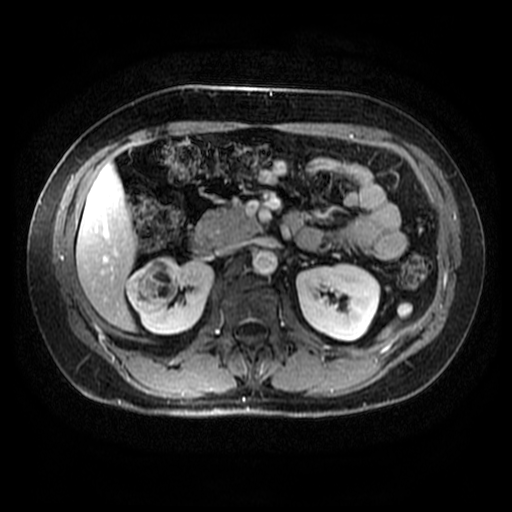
Picture 1: Axial slice of a post-contrast fat-suppressed T1-weighted MRI.
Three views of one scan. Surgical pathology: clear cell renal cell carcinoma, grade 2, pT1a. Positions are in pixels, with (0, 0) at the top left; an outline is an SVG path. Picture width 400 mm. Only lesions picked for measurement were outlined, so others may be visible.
A right renal mass is seen (4.5 × 3.7 cm); outline M155 259H168L172 262L175 269V295L169 302L157 309L147 311L141 309L130 296L128 283L131 276Z.
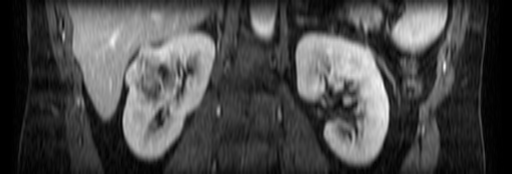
Picture 2: Post-contrast fat-suppressed T1-weighted MRI, coronal reformat.
The picture shows a right renal mass, 4.7 × 3.9 cm; outline M142 44H150L175 64L177 80L175 89L163 99L143 101L138 90L128 80L129 67Z.
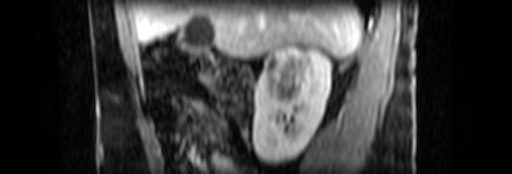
Picture 3: Sagittal reformat of a post-contrast fat-suppressed T1-weighted MRI.
Right renal mass: 4.6 cm in long axis; outline M286 44L295 46L310 71L308 83L301 89L298 99L291 101H283L272 96L267 91L261 75L266 53L276 46Z.
Over the whole scan the right renal mass measures 4.5 × 3.7 cm across and 4.6 cm from top to bottom, about 33 mL.